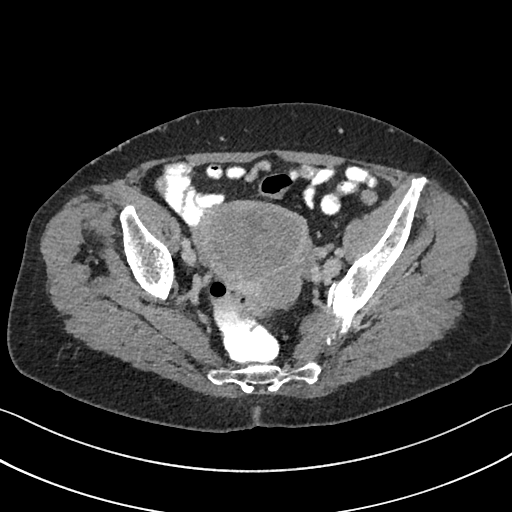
Picture 1: Venous-phase CT, axial slice, soft-tissue window (W 400, L 40).
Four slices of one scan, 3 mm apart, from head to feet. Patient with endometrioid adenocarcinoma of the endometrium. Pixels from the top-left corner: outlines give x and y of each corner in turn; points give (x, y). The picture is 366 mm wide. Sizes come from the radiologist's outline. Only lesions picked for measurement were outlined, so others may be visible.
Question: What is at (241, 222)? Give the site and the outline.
Answer: Uterus (wall and tumor together), 90 mm in long axis, about 65 HU; <outline>252 200 282 207 306 221 307 249 300 289 293 303 281 308 265 306 234 288 210 268 199 239 200 223 210 208 231 201</outline>.
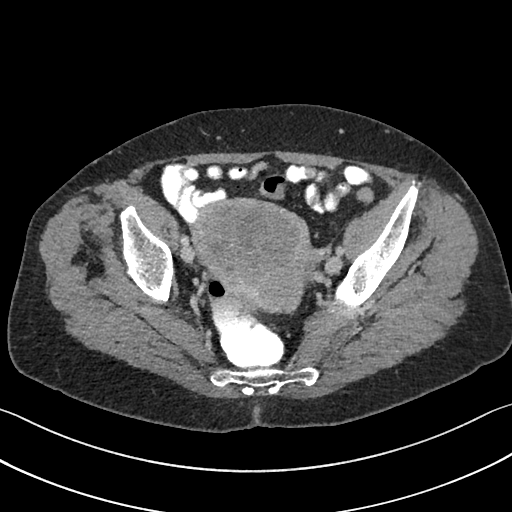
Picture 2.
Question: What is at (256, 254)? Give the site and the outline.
Answer: Uterus (wall and tumor together), 99 × 72 mm, about 65 HU; <outline>232 198 252 198 280 206 305 221 311 248 301 300 295 310 278 313 265 312 253 307 205 267 191 236 192 224 203 206</outline>.
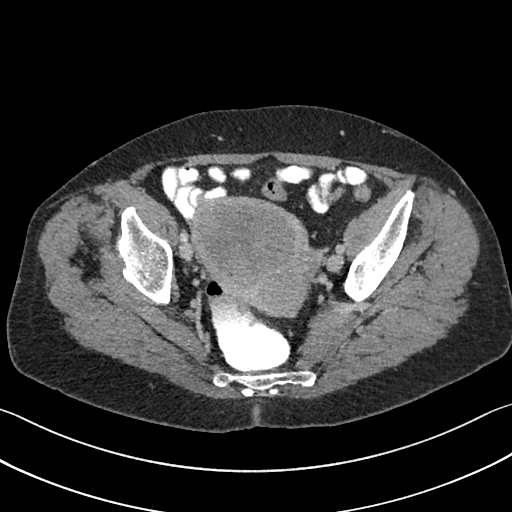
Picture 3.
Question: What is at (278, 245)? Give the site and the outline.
Answer: Uterus (wall and tumor together), 105 mm in long axis, averaging 65 HU; <outline>233 196 257 198 277 205 301 221 309 248 309 280 306 296 298 312 290 316 266 314 238 298 214 277 202 261 192 235 192 219 201 202</outline>.
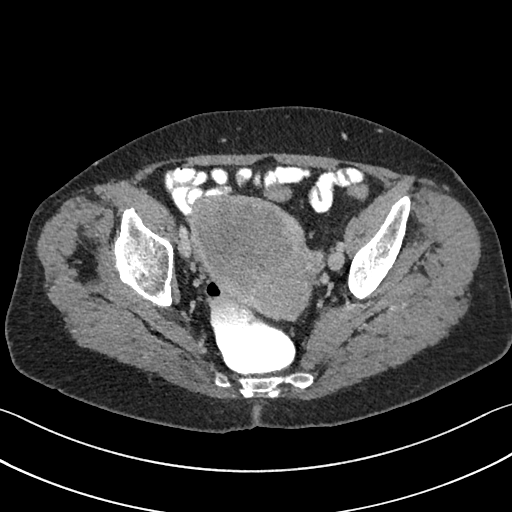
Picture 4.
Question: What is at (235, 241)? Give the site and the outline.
Answer: Uterus (wall and tumor together), 111 mm in long axis, averaging 65 HU; <outline>236 194 257 197 275 204 295 219 304 237 311 272 310 297 300 315 291 320 268 317 236 300 216 282 203 262 193 235 191 210 198 198 206 195</outline>.